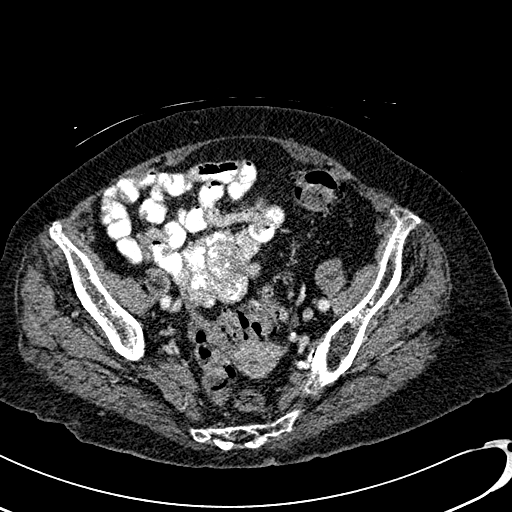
Picture 1: Axial slice of a contrast-enhanced CT, soft-tissue window (W 350, L 50).
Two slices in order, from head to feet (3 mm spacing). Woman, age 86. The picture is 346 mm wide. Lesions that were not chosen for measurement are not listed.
The picture shows the edge of the tumor in the uterus, 9 × 8 mm.
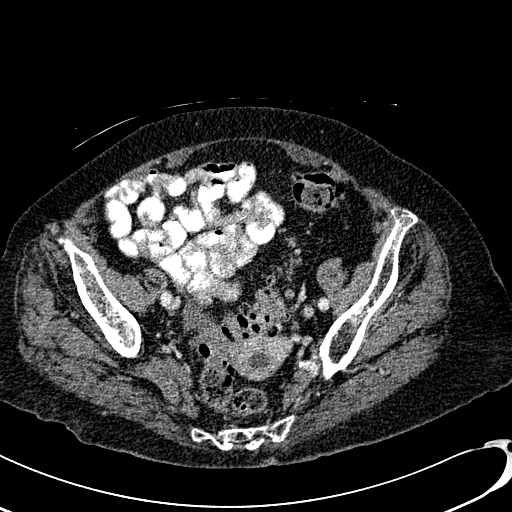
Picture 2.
The picture shows a tumor in the uterus, 16 × 15 mm.
The tumor in the uterus proved to be endometrioid adenocarcinoma of the endometrium.